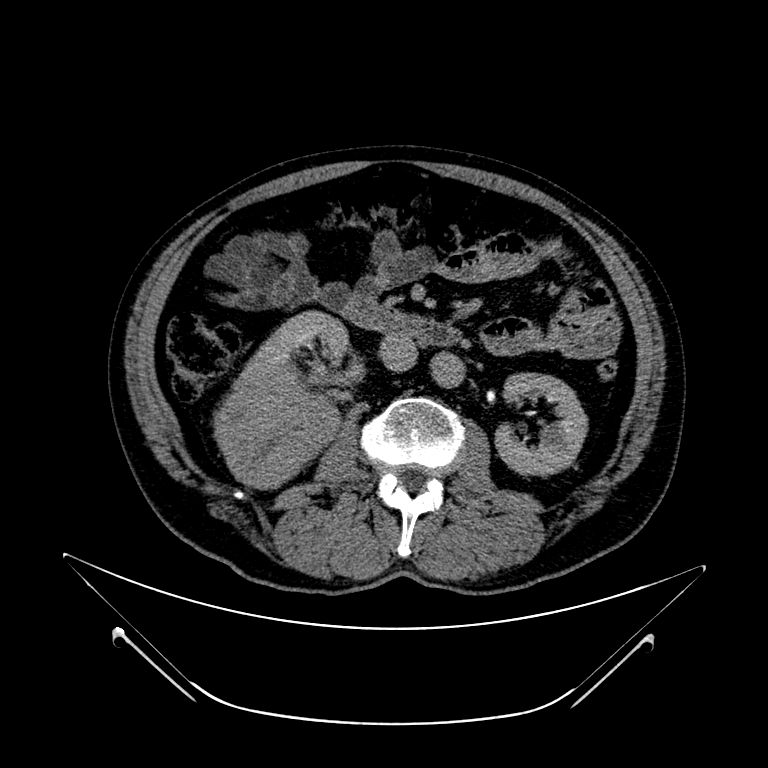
Picture 1: Contrast-enhanced CT (delayed phase), axial slice, soft-tissue window (W 300, L 70), mean of 3 thin slices.
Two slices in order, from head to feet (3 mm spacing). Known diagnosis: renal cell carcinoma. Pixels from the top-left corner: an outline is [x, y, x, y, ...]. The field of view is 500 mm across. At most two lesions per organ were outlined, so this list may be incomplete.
The outlined region in the right kidney is seen (8.2 cm in long axis, about 60 HU); outline [265, 368, 280, 368, 294, 374, 306, 393, 328, 403, 337, 411, 339, 429, 325, 450, 289, 480, 276, 487, 257, 488, 237, 480, 226, 464, 217, 443, 214, 419, 219, 405, 240, 379]. A left renal lesion is seen (2.3 cm in long axis, averaging 45 HU); outline [557, 421, 565, 427, 567, 440, 561, 451, 550, 454, 541, 450, 539, 438, 543, 429, 547, 424].
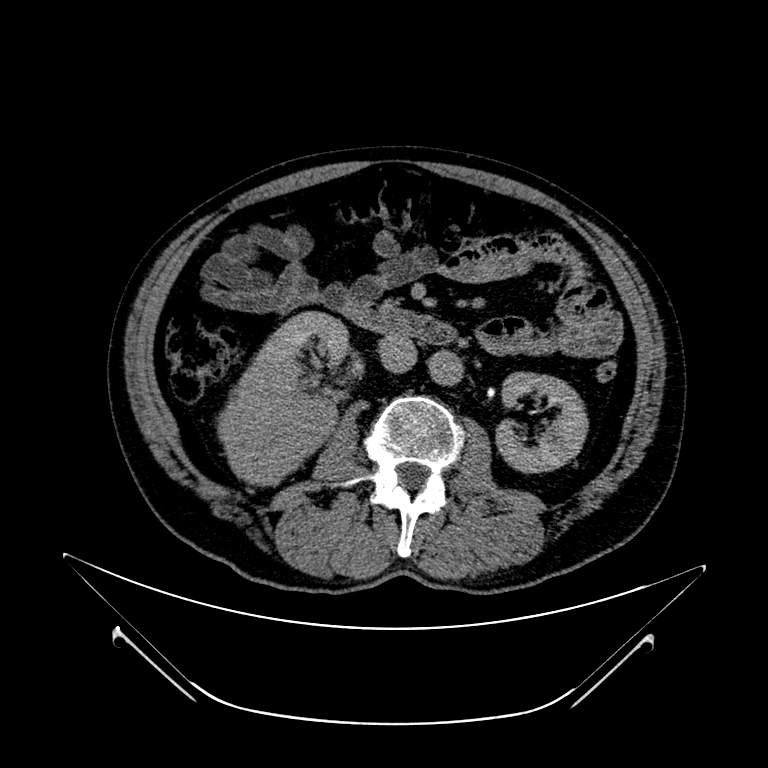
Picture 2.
The outlined region in the right kidney is seen (8.1 cm in long axis, averaging 60 HU); outline [280, 367, 295, 374, 303, 389, 328, 397, 337, 408, 338, 422, 334, 433, 292, 474, 278, 484, 261, 486, 239, 478, 232, 472, 216, 433, 216, 425, 237, 385, 263, 369]. A left renal lesion is seen (1.8 × 1.3 cm, averaging 50 HU); outline [558, 423, 562, 427, 564, 435, 560, 447, 550, 449, 544, 444, 544, 435, 549, 425].